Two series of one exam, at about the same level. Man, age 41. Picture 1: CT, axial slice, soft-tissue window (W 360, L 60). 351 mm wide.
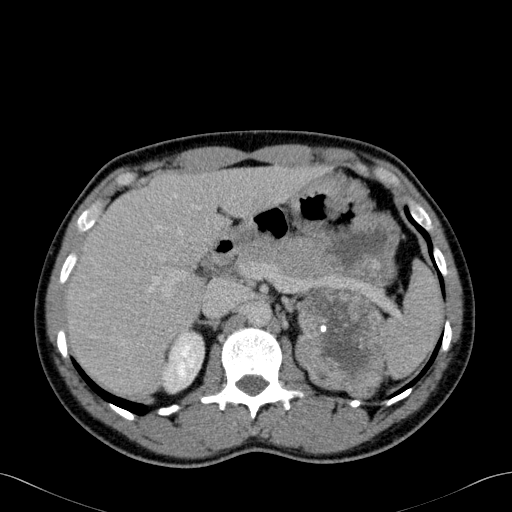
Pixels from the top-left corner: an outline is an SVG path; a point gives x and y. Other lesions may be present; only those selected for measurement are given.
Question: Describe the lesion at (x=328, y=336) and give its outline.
Answer: Left renal mass, 8.3 × 6.6 cm, about 60 HU; outline M324 287L352 290L367 298L382 317L383 377L380 385L369 398L358 399L343 390L322 388L310 380L307 372L298 364L295 358V347L301 333L298 320L299 308L303 299L312 291Z.
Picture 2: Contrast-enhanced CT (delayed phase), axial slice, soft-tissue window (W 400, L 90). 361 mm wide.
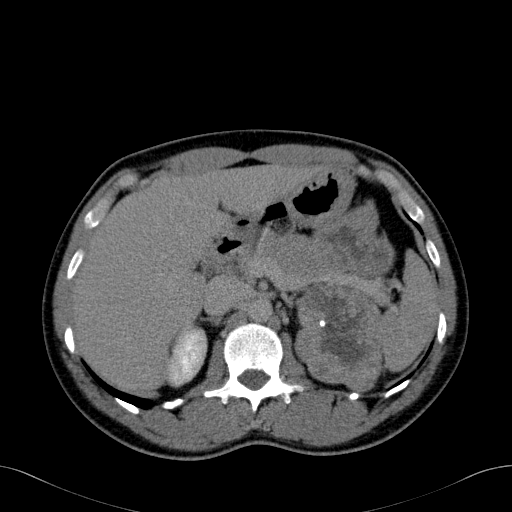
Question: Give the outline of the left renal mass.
Answer: Outline M328 284L356 289L370 297L377 305L381 328L380 369L376 382L368 389L356 390L342 383L320 380L296 354L294 341L301 328L297 305L303 292L310 288Z, 8.2 cm in long axis, averaging 60 HU.
Mean attenuation of the left renal mass: 60 HU on picture 1 and 60 HU on picture 2 (delayed phase).